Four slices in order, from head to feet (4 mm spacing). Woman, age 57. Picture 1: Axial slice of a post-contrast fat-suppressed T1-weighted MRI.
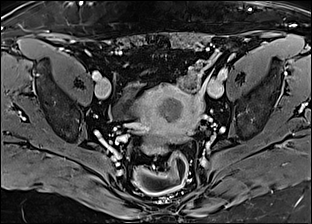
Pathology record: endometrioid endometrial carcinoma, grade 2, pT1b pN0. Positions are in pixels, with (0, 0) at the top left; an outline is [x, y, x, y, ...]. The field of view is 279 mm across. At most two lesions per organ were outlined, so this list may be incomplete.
- Tumor-bearing uterus: 62 × 48 mm; outline [166, 83, 197, 97, 201, 109, 195, 126, 188, 133, 181, 136, 166, 136, 152, 133, 133, 112, 134, 102, 149, 89]
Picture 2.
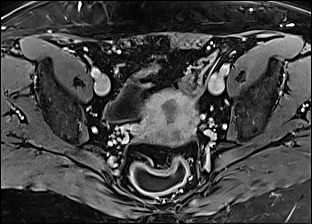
- Tumor-bearing uterus: 56 mm in long axis; outline [169, 89, 189, 99, 196, 114, 196, 123, 192, 135, 187, 140, 179, 144, 146, 141, 139, 137, 138, 128, 142, 119, 141, 107, 153, 93]
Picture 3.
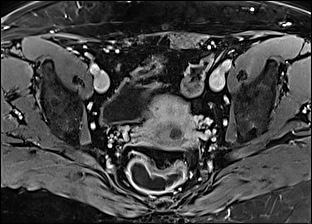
- Tumor-bearing uterus: 53 mm in long axis; outline [171, 94, 186, 102, 188, 106, 194, 139, 190, 144, 182, 147, 170, 147, 148, 143, 140, 139, 139, 135, 140, 128, 147, 118, 148, 109, 156, 96]
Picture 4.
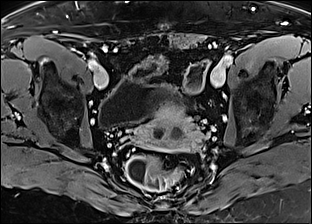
- Tumor-bearing uterus: 52 mm in long axis; outline [176, 100, 185, 110, 195, 143, 188, 148, 164, 148, 142, 143, 138, 133, 140, 127, 153, 118, 157, 102]